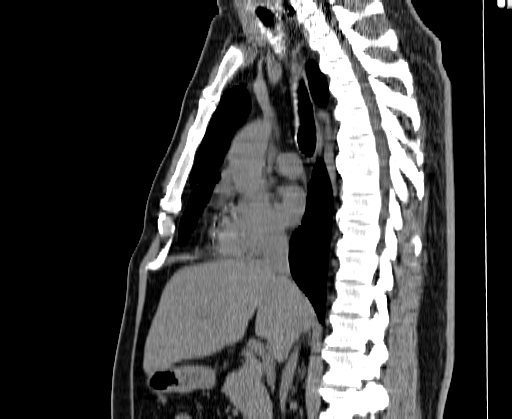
TECHNIQUE: Sagittal reformat of a CT, soft-tissue window (W 350, L 50).
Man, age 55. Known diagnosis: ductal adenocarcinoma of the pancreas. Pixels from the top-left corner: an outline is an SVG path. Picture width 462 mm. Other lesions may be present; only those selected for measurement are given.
FINDINGS: The picture shows a lymph node, 18 × 18 mm, about 35 HU; outline M250 336H253L261 340L264 351H256L250 355L247 354L252 351L246 346Z.